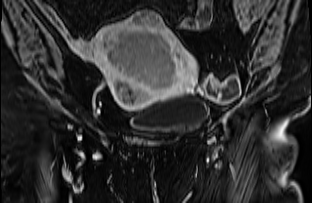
Coronal reformat of a post-contrast fat-suppressed T1-weighted MRI.
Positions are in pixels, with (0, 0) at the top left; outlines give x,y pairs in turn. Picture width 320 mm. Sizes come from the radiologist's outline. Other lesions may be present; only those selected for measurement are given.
The tumor-bearing uterus is seen (127 mm in long axis); outline (146,8,159,13,165,25,195,59,198,85,203,92,187,93,183,97,165,102,153,102,138,112,134,110,130,112,117,104,95,60,93,37,104,25,124,20,136,10).
Pathology of the tumor in the uterus: endometrioid endometrial carcinoma.